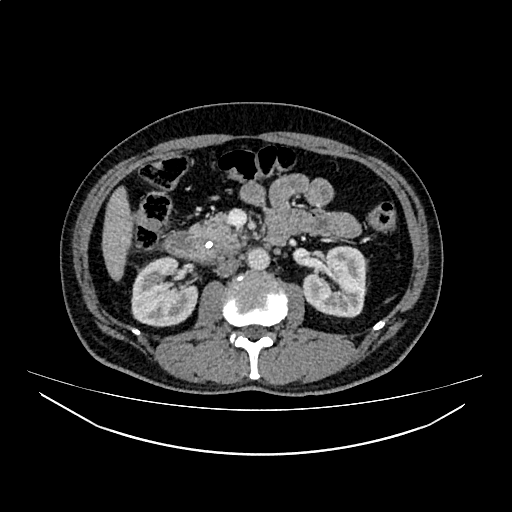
Picture 1: Axial slice of a contrast-enhanced CT, soft-tissue window.
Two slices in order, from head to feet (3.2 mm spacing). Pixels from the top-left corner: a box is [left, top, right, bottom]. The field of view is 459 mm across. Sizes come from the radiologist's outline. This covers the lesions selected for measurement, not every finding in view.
FINDINGS: Pancreatic head mass: 1.7 × 1.5 cm; box [218, 238, 235, 255].
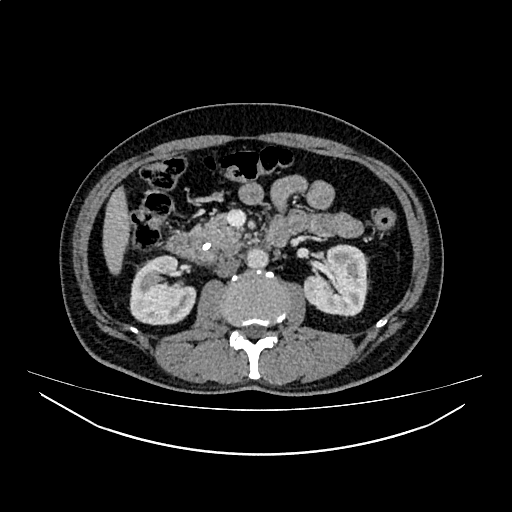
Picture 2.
FINDINGS: The outer part of the pancreatic head mass is seen (1.5 × 1.3 cm); box [220, 238, 234, 253].
IMPRESSION: Tissue diagnosis of the pancreatic head mass: ductal adenocarcinoma of the pancreas.